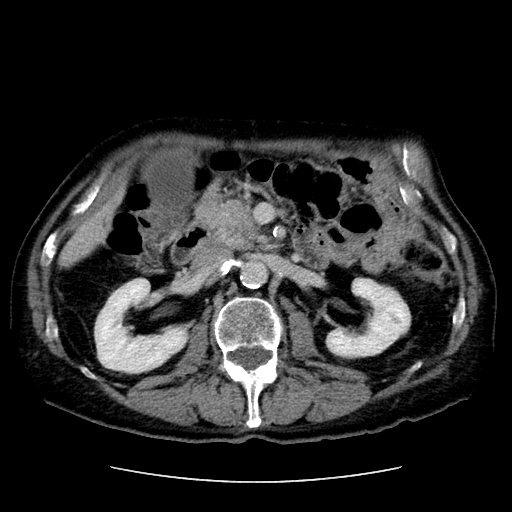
Axial slice of a contrast-enhanced CT (venous phase), soft-tissue window (W 300, L 70).
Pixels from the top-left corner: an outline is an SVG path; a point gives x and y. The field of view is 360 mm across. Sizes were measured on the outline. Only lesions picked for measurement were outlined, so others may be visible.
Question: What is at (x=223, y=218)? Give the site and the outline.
Answer: Mass in the head of the pancreas, 36 × 31 mm; outline M229 201H241L250 208L255 222V239L253 244L248 246L235 247L220 241L215 236L211 225V218L220 204Z.
Pathology of the mass in the head of the pancreas: ductal adenocarcinoma of the pancreas.